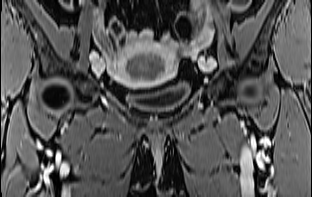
Post-contrast fat-suppressed T1-weighted MRI, coronal reformat.
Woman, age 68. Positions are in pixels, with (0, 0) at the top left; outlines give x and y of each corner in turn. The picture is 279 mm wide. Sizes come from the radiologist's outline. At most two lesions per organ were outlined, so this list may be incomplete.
Tumor-bearing uterus: 61 × 43 mm; <outline>146 40 157 43 175 56 177 70 175 77 149 89 130 89 119 84 110 75 115 68 116 60 127 47</outline>.
The tumor in the uterus proved to be endometrial carcinoma, endometrioid type.